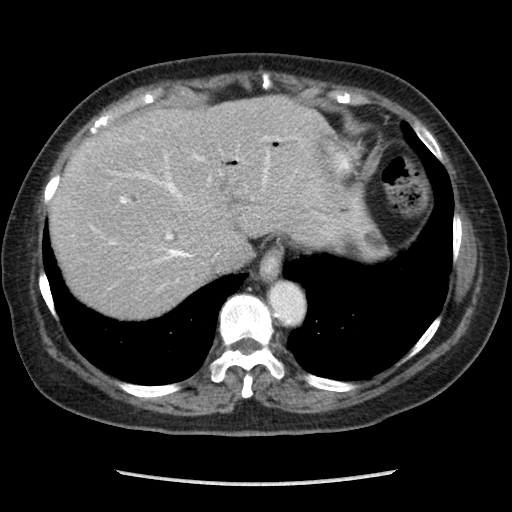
Contrast-enhanced CT, axial slice, soft-tissue window.
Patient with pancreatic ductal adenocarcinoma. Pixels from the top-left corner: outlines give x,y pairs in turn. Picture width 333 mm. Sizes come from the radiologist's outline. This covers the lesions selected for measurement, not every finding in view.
- Lesion in the liver: 1.8 × 1.3 cm; outline (374,229,381,233,385,243,383,250,379,252,373,252,367,249,362,239,362,235,365,230)